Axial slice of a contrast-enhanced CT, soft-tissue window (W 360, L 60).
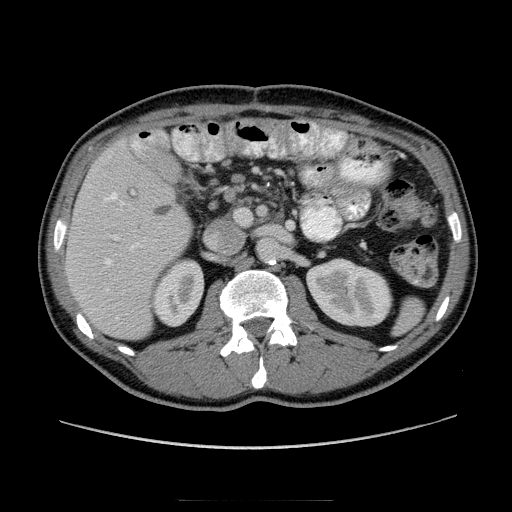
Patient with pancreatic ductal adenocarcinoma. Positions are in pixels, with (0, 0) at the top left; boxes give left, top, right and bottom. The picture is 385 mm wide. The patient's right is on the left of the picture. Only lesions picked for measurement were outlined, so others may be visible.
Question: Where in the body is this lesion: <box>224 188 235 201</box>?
Answer: Retroperitoneal lymph node, 9 mm in short axis, about 80 HU.